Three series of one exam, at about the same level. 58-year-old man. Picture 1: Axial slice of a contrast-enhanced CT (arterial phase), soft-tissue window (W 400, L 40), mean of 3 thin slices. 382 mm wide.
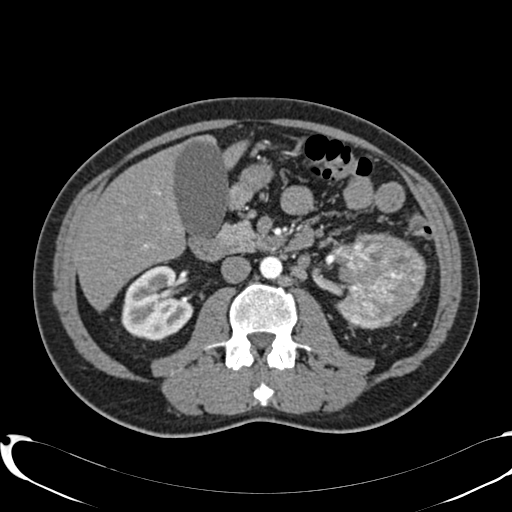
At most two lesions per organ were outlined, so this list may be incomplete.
Outlined region in the left kidney: 6.9 × 6.0 cm, mean 85 HU.
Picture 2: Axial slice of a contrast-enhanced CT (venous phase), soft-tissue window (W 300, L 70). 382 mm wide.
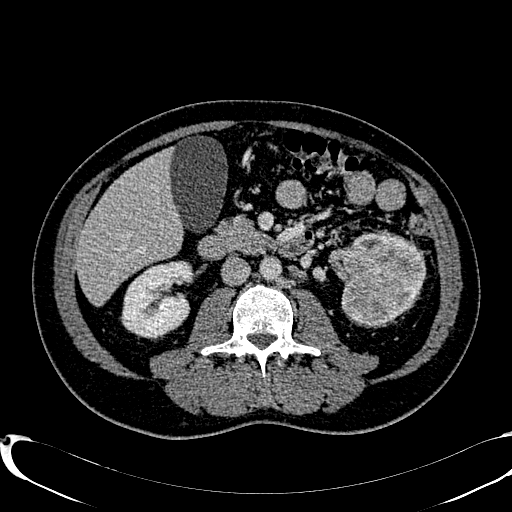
The outlined region in the left kidney is seen (7.2 × 6.2 cm, mean 95 HU).
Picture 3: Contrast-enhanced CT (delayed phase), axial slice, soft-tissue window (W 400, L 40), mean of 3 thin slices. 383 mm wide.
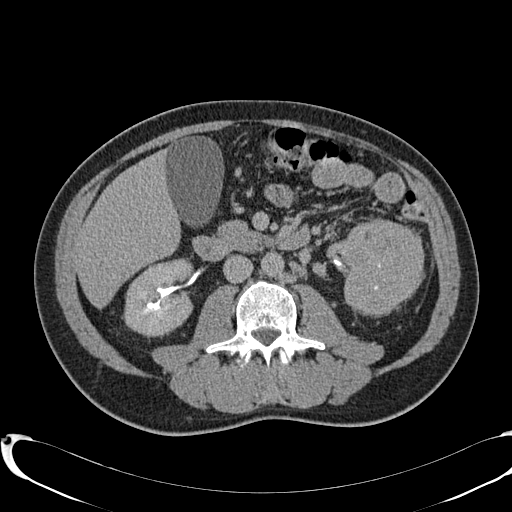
Outlined region in the left kidney: 6.8 cm in long axis, mean 70 HU.
The outlined region in the left kidney measures 85 HU on picture 1 (arterial phase), 95 HU on picture 2 (venous phase) and 70 HU on picture 3 (delayed phase).
Tissue diagnosis of the tumor in the left kidney: clear cell renal cell carcinoma.